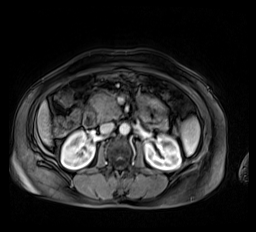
Picture 1: Axial slice of a post-contrast fat-suppressed T1-weighted MRI.
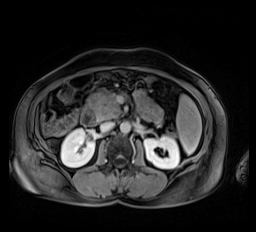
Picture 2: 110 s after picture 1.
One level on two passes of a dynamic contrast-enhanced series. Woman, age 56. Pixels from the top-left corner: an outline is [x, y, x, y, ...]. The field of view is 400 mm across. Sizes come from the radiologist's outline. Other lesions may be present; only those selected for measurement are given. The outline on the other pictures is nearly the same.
- Mass in the pancreas: 5.5 × 4.8 cm; outline [99, 92, 111, 93, 114, 95, 118, 104, 120, 115, 117, 117, 110, 117, 101, 121, 97, 121, 96, 113, 89, 105, 90, 96]